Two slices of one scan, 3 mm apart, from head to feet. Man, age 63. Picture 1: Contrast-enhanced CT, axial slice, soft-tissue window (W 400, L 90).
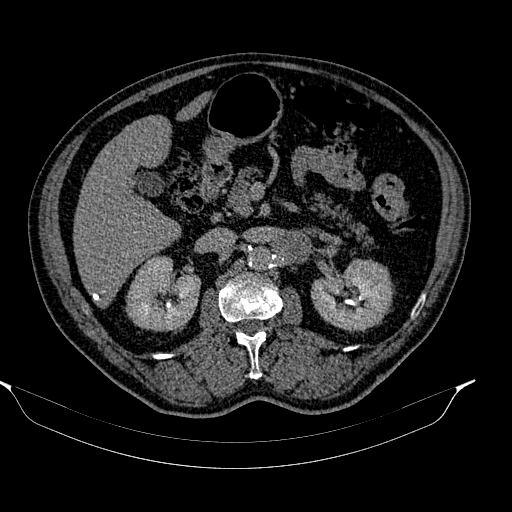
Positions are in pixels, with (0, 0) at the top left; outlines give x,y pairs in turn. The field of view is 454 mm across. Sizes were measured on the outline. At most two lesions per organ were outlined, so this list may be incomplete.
The picture shows a retroperitoneal lymph node, 3.0 cm in short axis, about 50 HU; outline (287,230,293,230,303,233,308,238,309,242,309,251,307,257,302,261,296,263,287,263,277,258,274,250,274,241,281,232).
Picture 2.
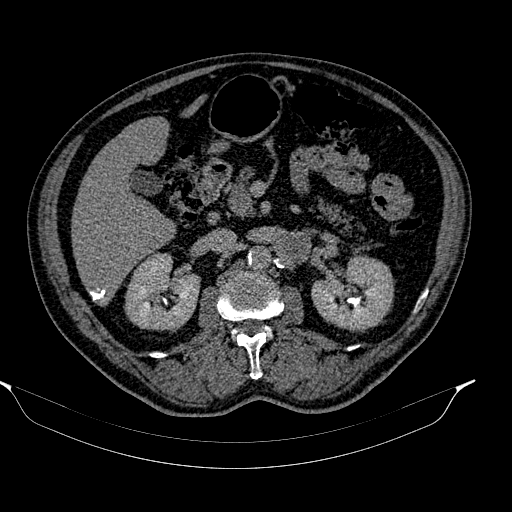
A retroperitoneal lymph node is seen (3.0 cm in short axis, mean 50 HU); outline (287,231,296,231,302,233,308,239,310,244,310,251,308,257,305,260,299,262,289,262,283,260,278,256,276,251,276,242,277,237,282,233).